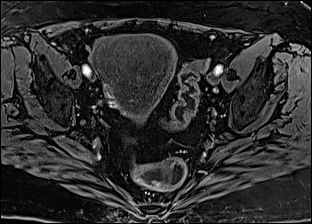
Picture 1: Post-contrast fat-suppressed T1-weighted MRI, axial slice.
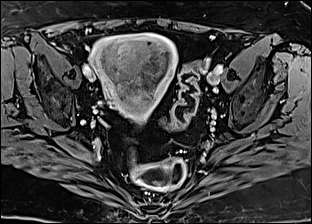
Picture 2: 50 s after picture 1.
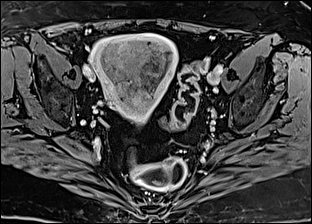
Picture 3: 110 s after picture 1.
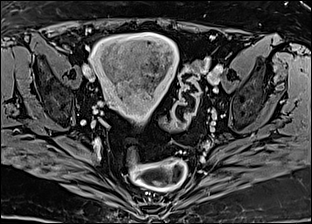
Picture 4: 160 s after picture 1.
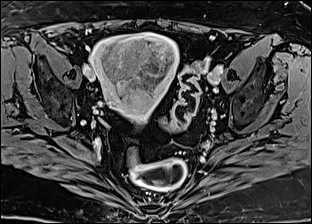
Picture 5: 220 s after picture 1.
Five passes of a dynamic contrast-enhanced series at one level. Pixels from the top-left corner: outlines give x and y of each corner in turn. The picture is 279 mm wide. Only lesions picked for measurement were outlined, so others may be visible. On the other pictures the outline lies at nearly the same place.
FINDINGS: The uterus (wall and tumor together) is seen (8.6 × 7.6 cm); <outline>152 32 170 39 177 47 178 57 173 77 142 126 135 126 114 110 106 100 91 59 93 48 99 40 122 34</outline>.
Signal of the uterus (wall and tumor together), relative to picture 1: 2.2× on picture 2, 2.2× on picture 3, 2.3× on picture 4 and 2.3× on picture 5.
IMPRESSION: Pathology of the tumor in the uterus: endometrioid endometrial carcinoma.